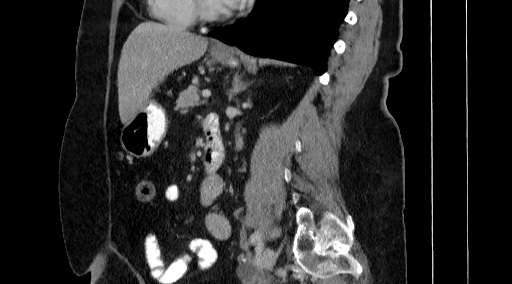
Sagittal reformat of a venous-phase CT, soft-tissue window.
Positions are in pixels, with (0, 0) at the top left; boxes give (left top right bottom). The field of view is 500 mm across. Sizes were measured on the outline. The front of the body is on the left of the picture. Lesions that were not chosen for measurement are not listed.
- Part of the left pelvic lymph node at the edge of the picture: box (237 262 256 282)